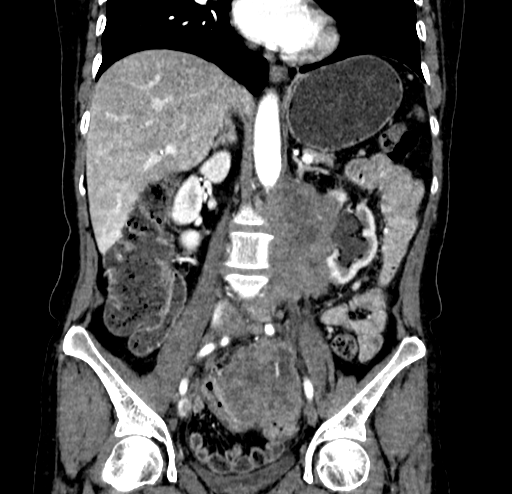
Contrast-enhanced CT, coronal reformat, soft-tissue window (W 300, L 70).
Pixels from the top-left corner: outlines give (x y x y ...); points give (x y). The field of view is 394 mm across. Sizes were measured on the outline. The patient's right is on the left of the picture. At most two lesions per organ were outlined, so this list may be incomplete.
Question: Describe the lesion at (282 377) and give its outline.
Answer: Mass in the pelvis, 70 × 67 mm; outline (277 337 295 353 294 365 299 374 299 381 302 383 300 385 303 401 300 413 260 418 266 420 263 421 237 418 238 415 229 410 220 395 218 384 229 362 238 356 235 353 258 338).
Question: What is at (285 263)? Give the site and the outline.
Answer: Mass in the retroperitoneum, 113 × 67 mm; outline (281 182 313 186 315 191 338 205 337 213 332 219 334 228 326 231 332 241 337 243 328 254 329 259 325 261 329 276 337 283 330 284 325 290 278 302 270 316 272 321 258 321 246 308 257 301 251 301 253 298 263 295 272 287 273 283 267 275 266 256 269 240 275 235 271 228 272 219 257 212 256 204 263 201).
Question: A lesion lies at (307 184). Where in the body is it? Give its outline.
Answer: Outer part of the lesion in the retroperitoneum, 14 × 3 mm; outline (297 181 302 181 309 183 312 185 305 185 295 183).